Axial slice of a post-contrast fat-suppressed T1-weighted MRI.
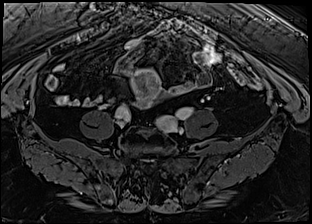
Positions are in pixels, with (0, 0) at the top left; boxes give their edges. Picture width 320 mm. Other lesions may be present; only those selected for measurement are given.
The outer part of the uterus is seen (3.5 × 3.5 cm); box (left=130, top=68, right=162, bottom=101).